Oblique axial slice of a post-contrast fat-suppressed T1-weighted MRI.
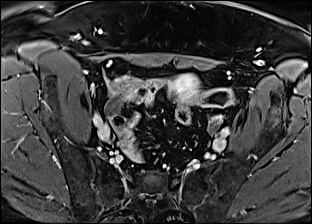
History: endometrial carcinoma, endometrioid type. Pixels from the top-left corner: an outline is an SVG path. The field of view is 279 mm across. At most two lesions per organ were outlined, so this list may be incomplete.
[{"finding": "edge of the uterus", "outline": "M183 73H194L196 74L200 82V89L195 95L187 99L177 98L172 89L171 83L172 81Z"}]